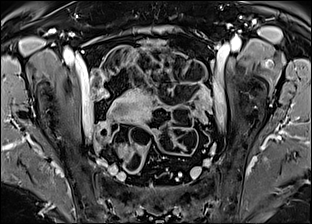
Picture 1: Post-contrast fat-suppressed T1-weighted MRI, oblique axial slice.
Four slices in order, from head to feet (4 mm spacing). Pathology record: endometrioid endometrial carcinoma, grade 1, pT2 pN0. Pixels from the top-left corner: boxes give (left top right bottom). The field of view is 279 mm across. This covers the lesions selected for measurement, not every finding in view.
- Uterus: 41 × 30 mm; box (107 90 151 120)
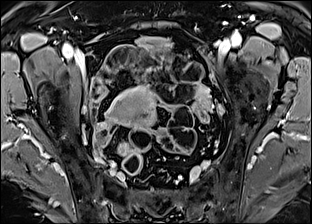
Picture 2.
- Tumor-bearing uterus: 47 × 38 mm; box (106 85 155 127)
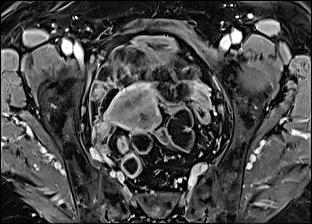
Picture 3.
- Tumor-bearing uterus: 52 mm in long axis; box (105 82 158 131)
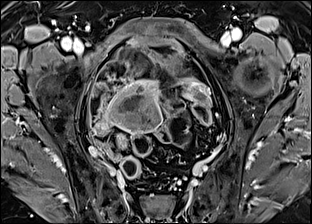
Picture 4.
- Tumor-bearing uterus: 57 mm in long axis; box (104 80 161 133)